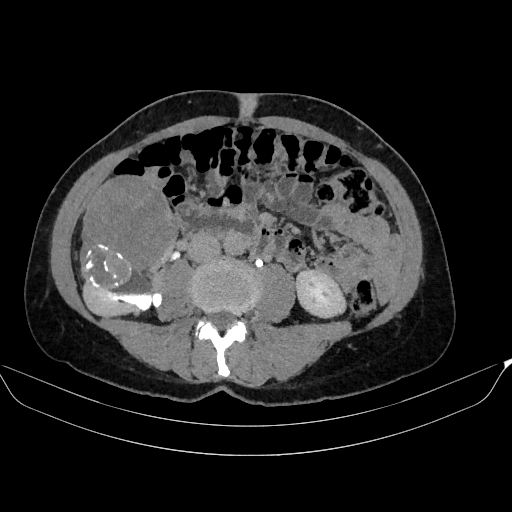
TECHNIQUE: Axial slice of a contrast-enhanced CT (delayed phase), soft-tissue window (W 350, L 50).
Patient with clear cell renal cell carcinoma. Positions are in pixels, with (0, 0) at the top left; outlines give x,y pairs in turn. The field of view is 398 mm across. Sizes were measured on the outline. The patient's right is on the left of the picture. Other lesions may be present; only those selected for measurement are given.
FINDINGS:
1. Right renal lesion: 43 × 32 mm; outline (89,244,95,244,119,254,126,260,131,269,127,281,112,288,99,288,90,284,84,278,81,271,80,254,82,248).
2. Mass in the right kidney: 75 × 68 mm; outline (136,176,149,181,163,192,176,218,177,230,171,247,156,262,144,268,136,269,121,253,92,240,86,232,84,215,88,202,111,178).